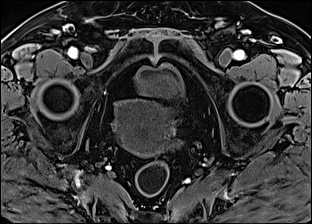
Picture 1: Fat-suppressed T1-weighted MRI, oblique axial slice.
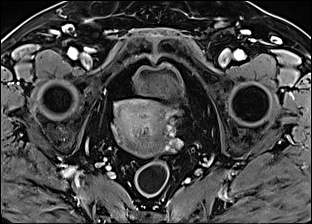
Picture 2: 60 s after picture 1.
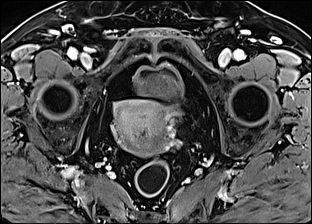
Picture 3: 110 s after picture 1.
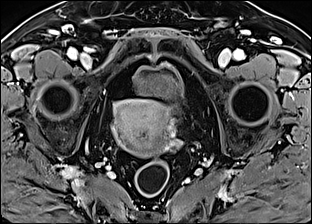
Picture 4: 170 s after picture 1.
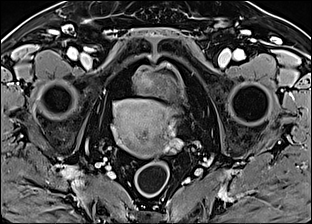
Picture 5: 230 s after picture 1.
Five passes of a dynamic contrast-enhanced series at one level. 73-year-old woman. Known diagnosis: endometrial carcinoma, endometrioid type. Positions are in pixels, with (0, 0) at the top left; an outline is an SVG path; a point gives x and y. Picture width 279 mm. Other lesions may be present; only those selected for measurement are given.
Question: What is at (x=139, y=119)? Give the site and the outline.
Answer: Tumor in the uterus, 39 × 29 mm; outline M145 108H149L152 111L153 119L150 143L147 146H141L128 133L120 120L121 111L130 110L138 112Z.